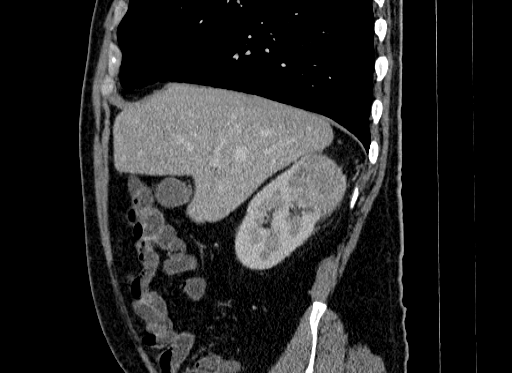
Sagittal reformat of a contrast-enhanced CT (venous phase), soft-tissue window (W 360, L 60).
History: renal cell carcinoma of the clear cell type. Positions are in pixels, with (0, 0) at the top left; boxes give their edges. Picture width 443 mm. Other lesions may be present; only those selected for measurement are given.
A tumor in the right kidney is seen (58 mm in long axis); box (left=292, top=151, right=344, bottom=216).